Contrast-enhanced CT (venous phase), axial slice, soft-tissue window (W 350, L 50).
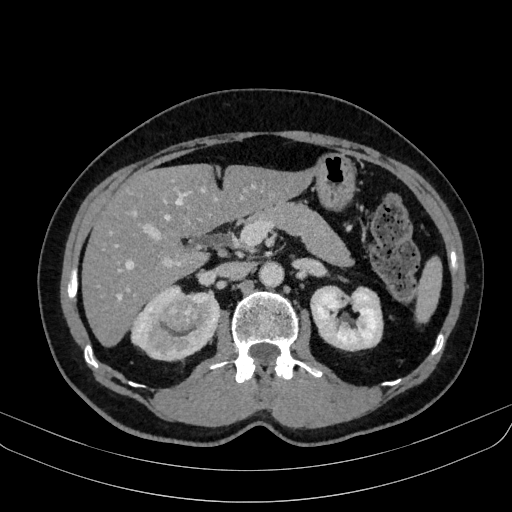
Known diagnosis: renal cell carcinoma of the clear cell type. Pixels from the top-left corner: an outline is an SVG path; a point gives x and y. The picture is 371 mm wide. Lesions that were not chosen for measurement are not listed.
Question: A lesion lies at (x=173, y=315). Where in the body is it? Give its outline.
Answer: Right renal mass, 2.5 cm in long axis, mean 90 HU; outline M174 302H186L191 304L196 309V322L191 329L186 331H174L168 328L164 322L163 317L165 310L169 304Z.